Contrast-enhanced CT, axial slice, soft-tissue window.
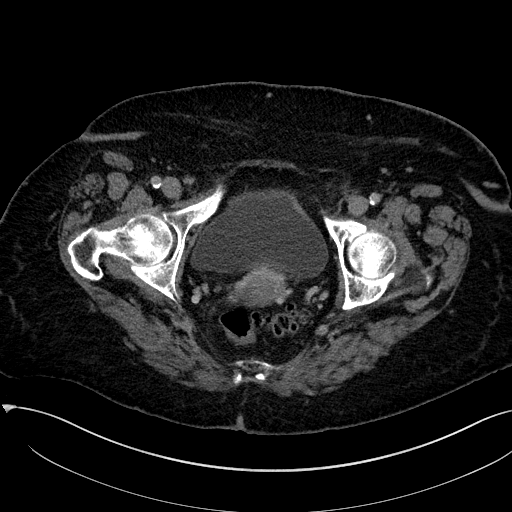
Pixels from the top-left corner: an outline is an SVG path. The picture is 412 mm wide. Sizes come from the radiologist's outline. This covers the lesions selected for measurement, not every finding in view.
- Uterus: 42 mm in long axis; outline M267 266L283 275L285 282L283 290L270 301L261 305L250 304L239 299L234 291L236 284L257 267Z